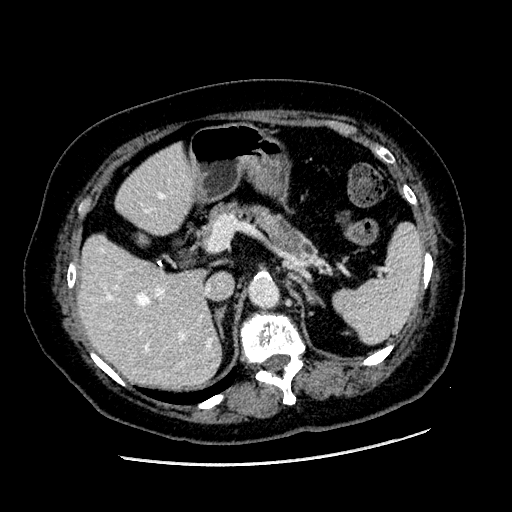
Picture 1: Axial slice of a contrast-enhanced CT (venous phase), soft-tissue window (W 300, L 70).
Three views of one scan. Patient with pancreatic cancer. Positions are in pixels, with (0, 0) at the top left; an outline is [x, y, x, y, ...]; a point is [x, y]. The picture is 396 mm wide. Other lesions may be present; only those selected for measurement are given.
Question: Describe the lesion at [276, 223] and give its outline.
Answer: Mass in the pancreas, 51 mm in long axis, about 75 HU; outline [266, 211, 273, 215, 280, 214, 294, 229, 311, 242, 314, 248, 313, 254, 308, 257, 301, 257, 276, 246, 262, 229, 259, 220, 260, 215].
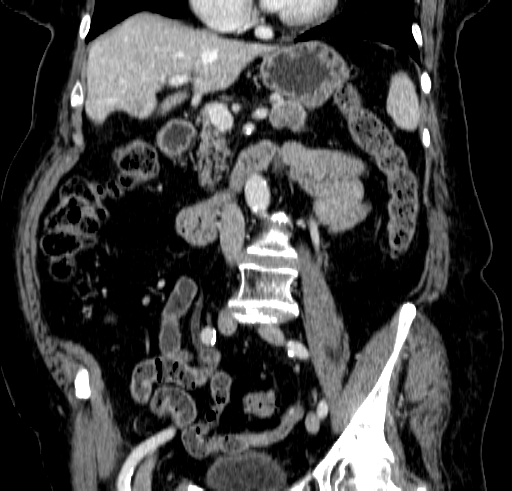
Picture 2: Contrast-enhanced CT (venous phase), coronal reformat, soft-tissue window (W 300, L 70).
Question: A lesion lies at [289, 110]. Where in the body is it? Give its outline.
Answer: Mass in the pancreas, 30 × 27 mm, averaging 80 HU; outline [288, 101, 295, 101, 300, 104, 306, 113, 306, 118, 301, 119, 300, 125, 302, 130, 293, 131, 287, 126, 283, 126, 281, 128, 273, 128, 269, 117, 272, 106, 278, 103, 286, 103].
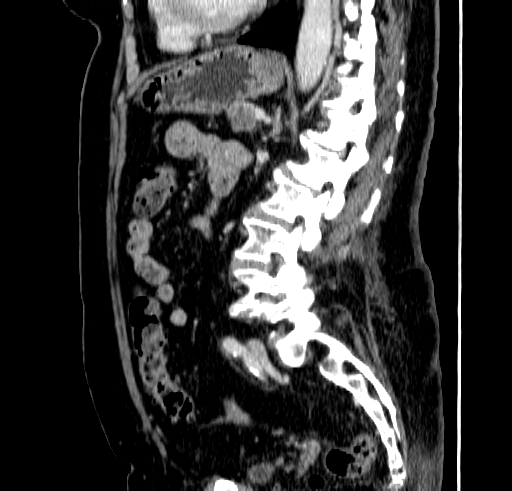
Picture 3: Sagittal reformat of a contrast-enhanced CT (venous phase), soft-tissue window (W 300, L 70).
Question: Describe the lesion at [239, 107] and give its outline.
Answer: Mass in the pancreas, 28 × 21 mm, averaging 70 HU; outline [232, 101, 239, 101, 253, 106, 254, 117, 257, 120, 250, 131, 235, 131, 231, 128, 233, 124, 225, 112].
Over the whole scan the mass in the pancreas measures 51 × 19 mm across and 26 mm from top to bottom, about 11 mL.